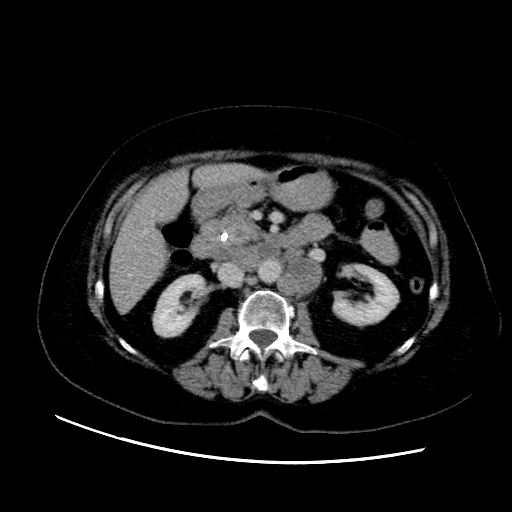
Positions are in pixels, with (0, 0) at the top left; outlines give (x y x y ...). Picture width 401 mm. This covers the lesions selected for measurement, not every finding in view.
Lesions selected for measurement: Edge of the pancreatic lesion: 12 × 11 mm; outline (240 227 244 228 244 234 242 239 233 238 231 232 232 228). A para-aortic lymph node (no. 1) is seen (18 mm in short axis, about 70 HU); outline (241 247 250 247 257 250 258 260 254 270 246 271 234 262 232 255 235 249). A para-aortic lymph node (no. 2) is seen (29 mm in short axis, mean 60 HU); outline (298 257 308 258 317 262 322 269 322 277 316 288 307 293 300 293 292 290 288 284 286 276 287 267 289 263).
Axial slice of a contrast-enhanced CT, soft-tissue window (W 300, L 70).